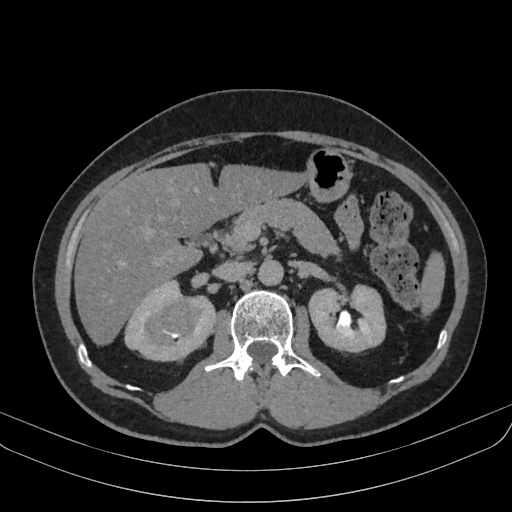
Picture 1: Axial slice of a contrast-enhanced CT (delayed phase), soft-tissue window (W 400, L 50).
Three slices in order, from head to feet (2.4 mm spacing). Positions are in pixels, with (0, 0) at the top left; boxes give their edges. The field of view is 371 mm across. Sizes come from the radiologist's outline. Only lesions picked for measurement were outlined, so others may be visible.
FINDINGS: The picture shows a right renal mass, 3.1 × 2.6 cm, averaging 60 HU; box (left=157, top=298, right=198, bottom=334).
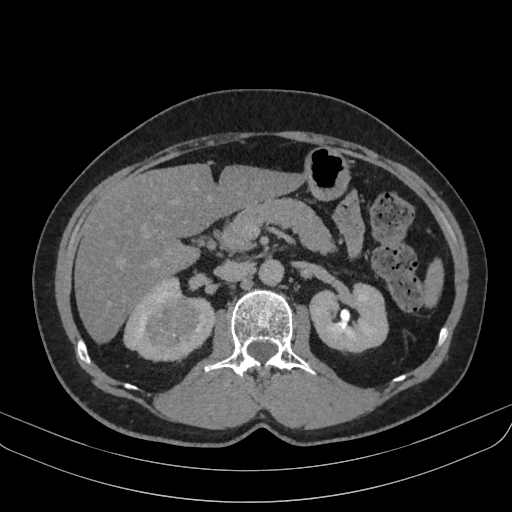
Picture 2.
FINDINGS: A right renal mass is seen (3.2 × 2.8 cm, mean 60 HU); box (left=156, top=297, right=199, bottom=335).
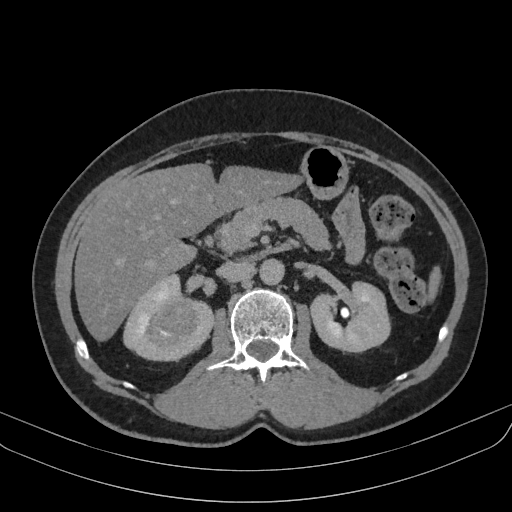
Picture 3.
FINDINGS: Right renal mass: 3.2 cm in long axis, mean 60 HU; box (left=154, top=295, right=197, bottom=337).